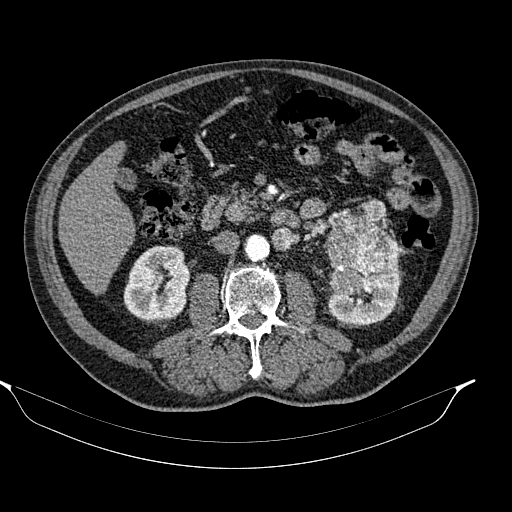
Picture 1: Axial slice of an arterial-phase CT, soft-tissue window (W 400, L 40).
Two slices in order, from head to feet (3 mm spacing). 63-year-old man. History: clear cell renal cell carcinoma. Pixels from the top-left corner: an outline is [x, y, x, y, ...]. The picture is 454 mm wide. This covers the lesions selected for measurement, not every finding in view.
FINDINGS: A tumor in the left kidney is seen (70 mm in long axis, mean 95 HU); outline [370, 200, 381, 202, 385, 208, 377, 225, 394, 239, 398, 259, 391, 269, 375, 274, 363, 274, 330, 263, 326, 255, 326, 243, 336, 221, 347, 216, 365, 214, 363, 204].
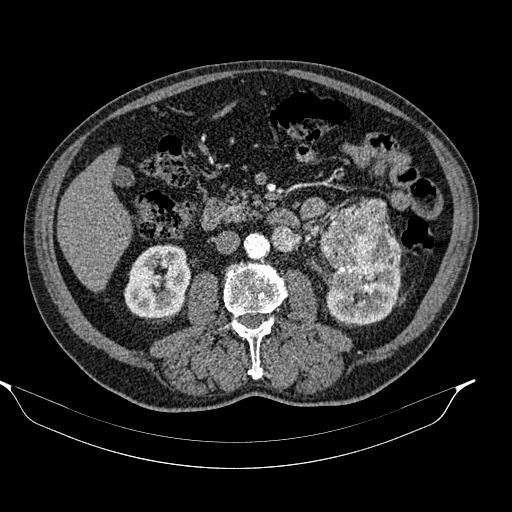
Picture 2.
FINDINGS: Tumor in the left kidney: 75 mm in long axis, about 90 HU; outline [377, 198, 386, 206, 381, 227, 395, 239, 400, 248, 398, 265, 390, 271, 372, 277, 341, 271, 328, 265, 322, 247, 323, 233, 327, 226, 356, 202].